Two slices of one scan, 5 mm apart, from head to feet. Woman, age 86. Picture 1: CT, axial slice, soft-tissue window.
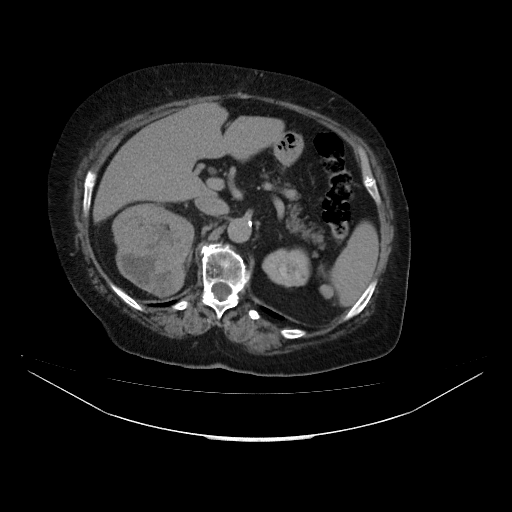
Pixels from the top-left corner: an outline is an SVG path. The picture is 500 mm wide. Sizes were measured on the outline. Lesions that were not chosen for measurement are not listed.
- Outlined region in the right kidney: 95 mm in long axis; outline M140 204L159 205L192 226L193 239L183 264V279L180 286L171 294H153L119 273L116 263L118 251L112 229L115 218L127 208Z
- Outer part of the tumor thrombus in the inferior vena cava: 29 × 16 mm; outline M198 196H206L220 203L222 205V210L217 215H209L204 213L196 207L195 199Z
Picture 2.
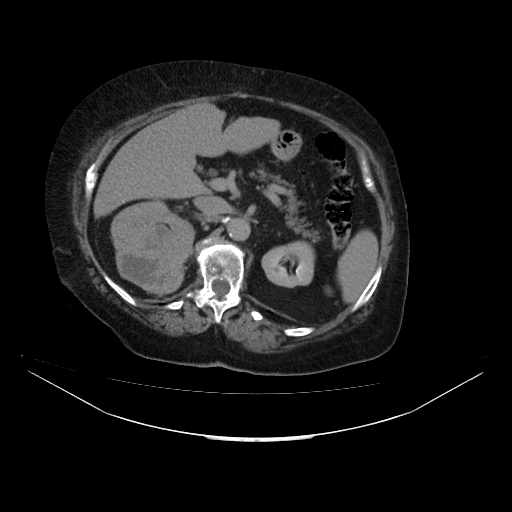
- Outlined region in the right kidney: 94 mm in long axis; outline M146 201L162 202L170 213L190 224L194 233L190 252L183 263L182 280L174 290L164 295L141 289L120 276L117 269L118 251L111 225L122 211Z
- Outer part of the tumor thrombus in the inferior vena cava: 28 mm in long axis; outline M196 197L216 198L219 199L221 207L218 214L211 215L199 210L193 202Z
Tissue diagnosis of the tumor in the right kidney: clear cell renal cell carcinoma.